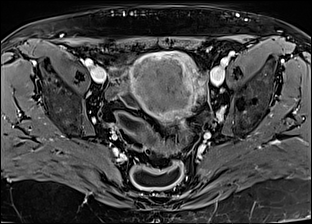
Picture 1: Axial slice of a post-contrast fat-suppressed T1-weighted MRI.
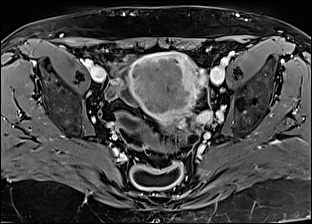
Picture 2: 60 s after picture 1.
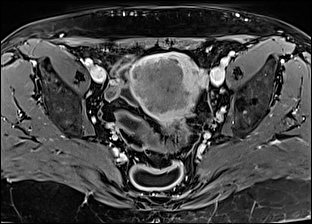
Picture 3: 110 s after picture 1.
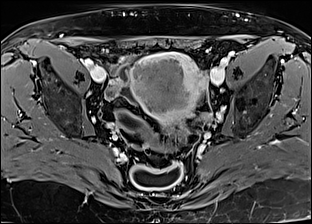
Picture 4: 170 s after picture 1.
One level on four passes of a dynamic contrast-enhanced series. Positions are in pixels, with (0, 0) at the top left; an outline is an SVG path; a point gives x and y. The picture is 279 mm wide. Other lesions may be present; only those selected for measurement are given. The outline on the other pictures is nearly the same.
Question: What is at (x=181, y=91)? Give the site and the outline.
Answer: Uterus (wall and tumor together), 6.6 × 6.5 cm; outline M178 52L189 56L197 65L198 97L187 115L177 121L160 123L146 114L132 95L131 68L147 55Z.
Tissue diagnosis of the tumor in the uterus: endometrioid endometrial carcinoma.